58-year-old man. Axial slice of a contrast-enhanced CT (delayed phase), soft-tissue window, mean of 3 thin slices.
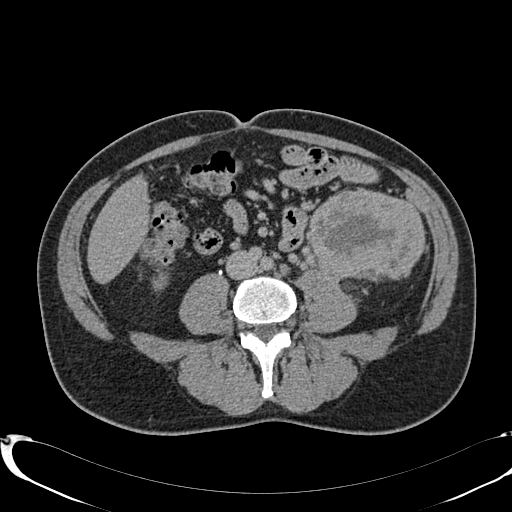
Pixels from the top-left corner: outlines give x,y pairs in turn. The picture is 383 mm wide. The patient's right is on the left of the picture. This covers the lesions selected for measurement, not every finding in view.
The picture shows the outlined region in the left kidney, 8.6 × 6.2 cm; outline (365,191,399,199,409,204,421,221,421,251,412,267,397,276,372,269,331,270,315,256,310,244,310,226,317,209,330,197,343,192).
The tumor in the left kidney proved to be clear cell renal cell carcinoma.